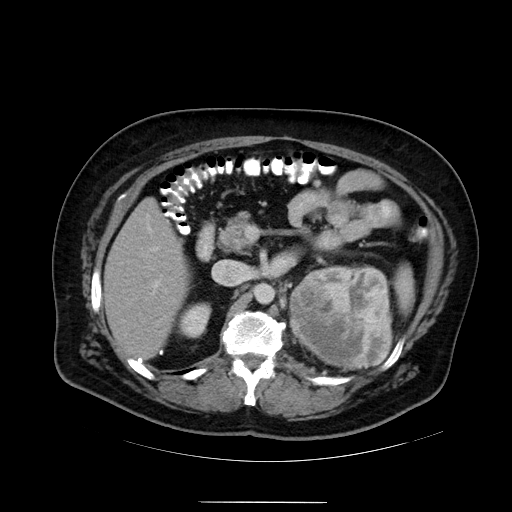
Picture 1: Axial slice of a contrast-enhanced CT, soft-tissue window (W 350, L 50).
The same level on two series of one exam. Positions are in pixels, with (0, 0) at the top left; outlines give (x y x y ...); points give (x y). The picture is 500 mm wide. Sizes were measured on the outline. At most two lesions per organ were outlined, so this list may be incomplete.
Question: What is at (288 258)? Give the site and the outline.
Answer: Edge of the venous tumor thrombus, 39 mm in long axis; outline (293 248 299 250 301 254 296 265 276 278 268 275 269 264 274 255 286 249).
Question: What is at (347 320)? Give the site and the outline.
Answer: Mass in the left kidney, 112 × 103 mm, mean 75 HU; outline (329 267 368 267 382 273 387 285 391 345 385 359 373 365 342 367 322 360 298 339 291 327 290 297 307 275).
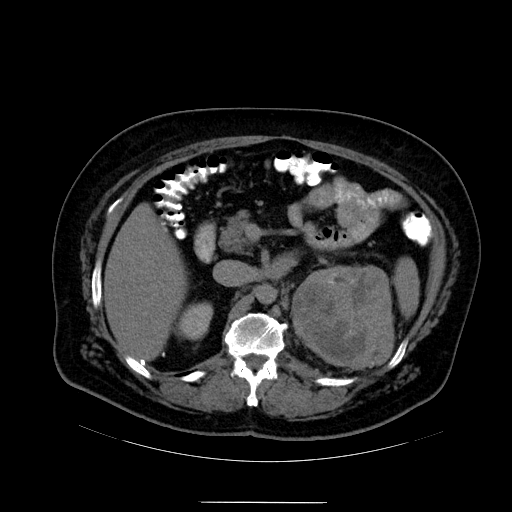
Picture 2: Axial slice of a contrast-enhanced CT (delayed phase), soft-tissue window (W 400, L 90).
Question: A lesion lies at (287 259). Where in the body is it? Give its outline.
Answer: Edge of the venous tumor thrombus, 39 mm in long axis; outline (291 248 298 249 302 256 285 274 279 278 274 278 268 273 269 264 278 253).
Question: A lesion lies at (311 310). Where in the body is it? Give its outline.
Answer: Mass in the left kidney, 113 × 105 mm, about 55 HU; outline (366 265 384 270 389 283 393 329 390 355 383 363 366 368 327 362 301 342 294 330 291 303 297 287 306 276 322 268).
Mean attenuation of the mass in the left kidney: 75 HU on picture 1 and 55 HU on picture 2 (delayed phase).
The mass in the left kidney proved to be renal cell carcinoma of the clear cell type.